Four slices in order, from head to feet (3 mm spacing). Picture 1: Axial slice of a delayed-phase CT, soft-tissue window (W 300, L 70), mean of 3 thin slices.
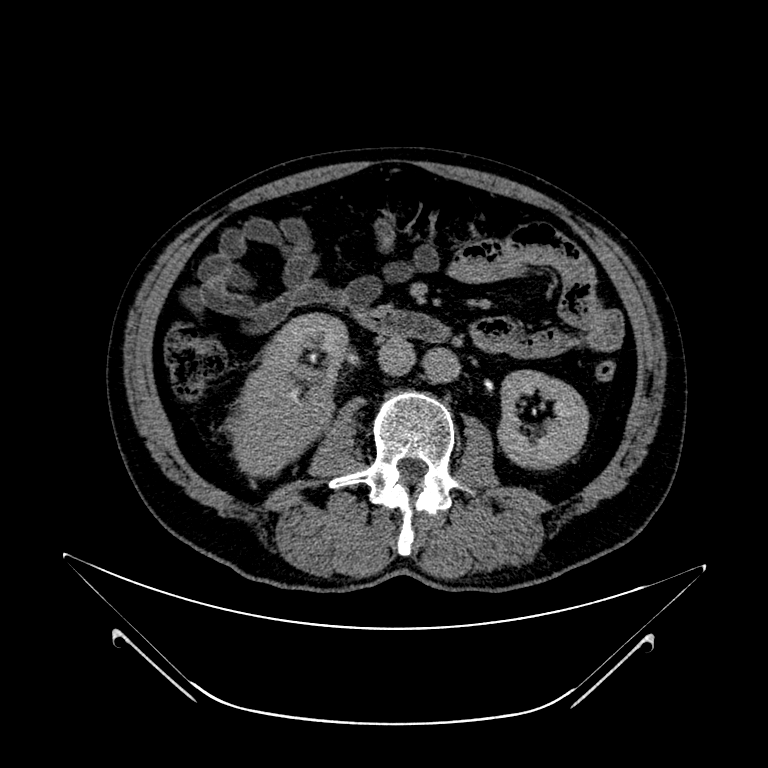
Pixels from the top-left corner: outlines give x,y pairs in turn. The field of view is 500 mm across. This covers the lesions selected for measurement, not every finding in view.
FINDINGS: Outlined region in the right kidney: 7.3 × 5.8 cm, about 60 HU; outline (264,373,290,375,302,389,326,400,332,412,331,422,321,437,289,461,278,473,248,476,236,464,227,427,230,410,249,380).
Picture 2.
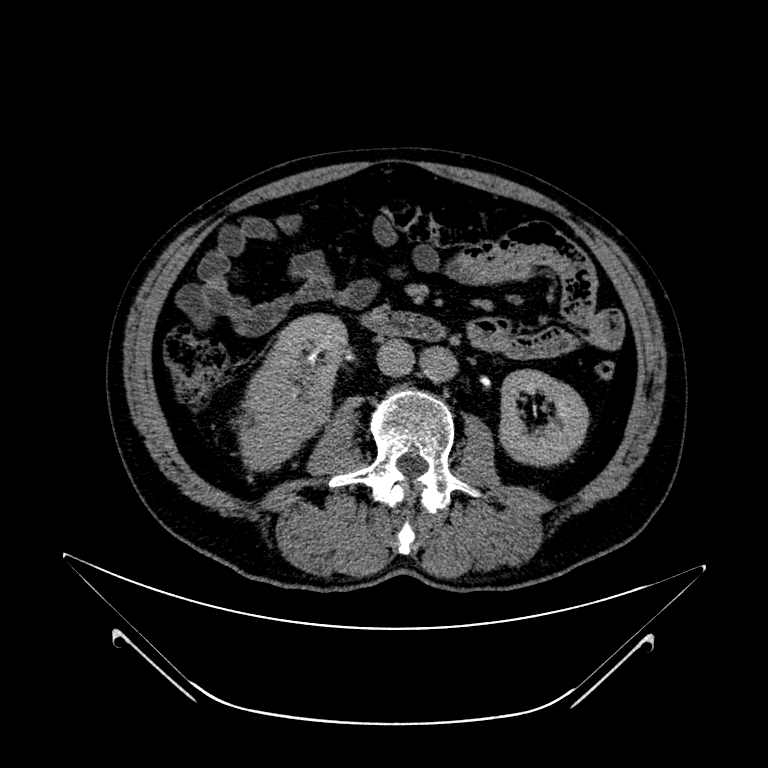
FINDINGS: The picture shows the edge of the outlined region in the right kidney, 6.7 cm in long axis; outline (259,377,292,377,305,396,325,410,325,423,317,434,283,461,265,469,250,470,243,462,237,431,237,408,249,384).
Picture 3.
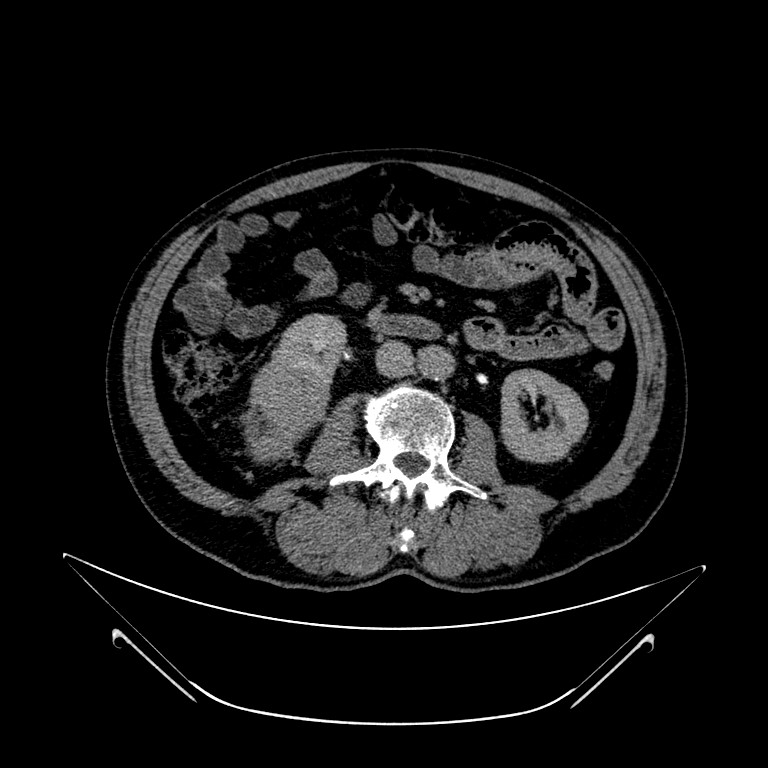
FINDINGS: The outer part of the outlined region in the right kidney is seen (6.6 cm in long axis); outline (275,368,296,369,323,394,327,401,327,410,323,419,300,436,278,459,267,463,258,463,250,454,243,423,251,387,255,379,267,370).
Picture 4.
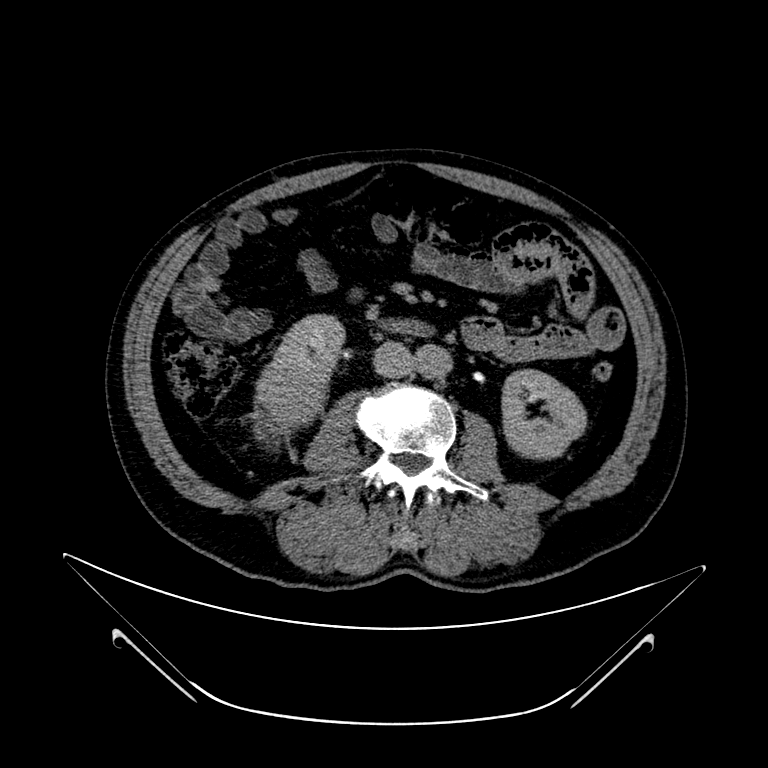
FINDINGS: The picture shows the outer part of the outlined region in the right kidney, 5.6 cm in long axis; outline (270,367,297,368,319,385,323,398,321,409,312,421,280,444,263,446,256,438,250,416,251,401,258,381).